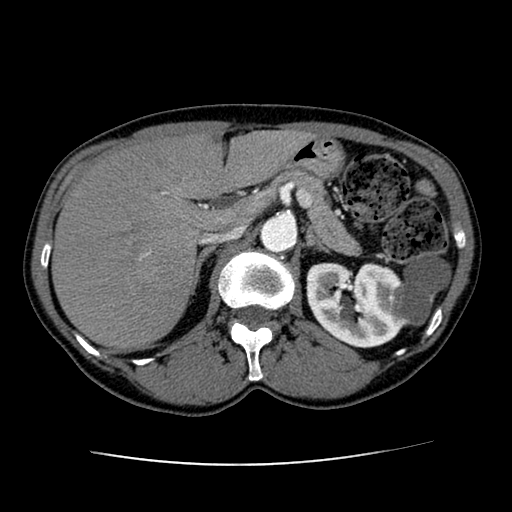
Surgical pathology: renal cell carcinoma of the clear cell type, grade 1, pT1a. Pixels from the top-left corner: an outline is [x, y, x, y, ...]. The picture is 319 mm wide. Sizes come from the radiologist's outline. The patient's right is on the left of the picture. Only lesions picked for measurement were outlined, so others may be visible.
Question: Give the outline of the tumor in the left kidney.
Answer: Outline [425, 256, 436, 256, 447, 261, 450, 269, 449, 281, 435, 294, 430, 312, 425, 322, 415, 325, 397, 320, 393, 313, 392, 301, 396, 288, 402, 281, 405, 265], 48 × 26 mm, averaging 35 HU.
Axial slice of a contrast-enhanced CT, soft-tissue window (W 400, L 90).